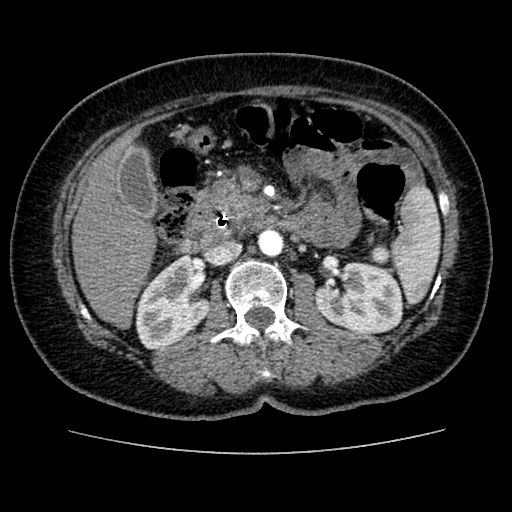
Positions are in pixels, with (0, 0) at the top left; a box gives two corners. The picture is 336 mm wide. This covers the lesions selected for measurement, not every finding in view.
The picture shows a pancreatic head mass, 22 × 20 mm, mean 40 HU; box x1=227 y1=208 x2=255 y2=238.
Tissue diagnosis of the pancreatic head mass: pancreatic ductal adenocarcinoma.
Contrast-enhanced CT (arterial phase), axial slice, soft-tissue window (W 350, L 50).